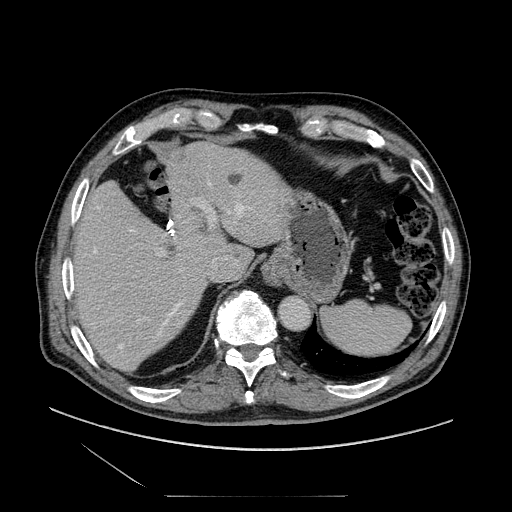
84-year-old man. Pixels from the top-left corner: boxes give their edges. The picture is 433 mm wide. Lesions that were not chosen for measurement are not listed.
FINDINGS: The picture shows a lesion in the liver, 1.3 × 1.2 cm; box (left=227, top=172, right=241, bottom=185).
Venous-phase CT, axial slice, soft-tissue window (W 350, L 50).